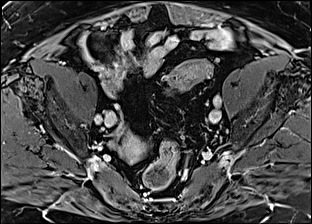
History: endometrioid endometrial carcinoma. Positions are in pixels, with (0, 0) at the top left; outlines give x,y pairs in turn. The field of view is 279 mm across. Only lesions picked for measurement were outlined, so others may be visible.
FINDINGS: The edge of the uterus is seen (35 × 29 mm); outline (127,125,129,126,132,133,138,135,143,141,149,144,149,148,146,154,139,161,134,163,129,163,119,156,118,153,118,149,122,143,124,129).
Post-contrast fat-suppressed T1-weighted MRI, axial slice.